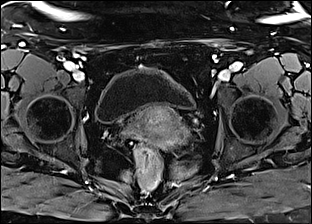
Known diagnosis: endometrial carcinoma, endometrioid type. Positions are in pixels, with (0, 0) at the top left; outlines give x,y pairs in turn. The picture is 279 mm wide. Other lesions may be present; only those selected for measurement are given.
The outer part of the uterus is seen (30 × 29 mm); outline (155,107,165,107,170,109,174,118,174,124,171,133,164,137,157,137,147,133,143,122,143,115,145,110).
Axial slice of a post-contrast fat-suppressed T1-weighted MRI.